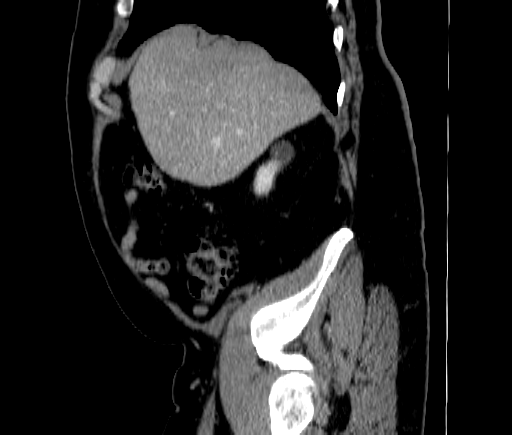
Sagittal reformat of a contrast-enhanced CT, soft-tissue window (W 300, L 70).
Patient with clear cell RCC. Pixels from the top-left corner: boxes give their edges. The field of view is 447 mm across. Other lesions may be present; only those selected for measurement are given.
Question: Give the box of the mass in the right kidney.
Answer: Box (left=270, top=140, right=294, bottom=162), 22 × 20 mm, about 10 HU.